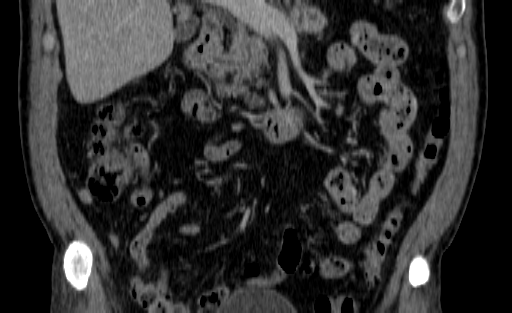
CT, coronal reformat, soft-tissue window (W 450, L 110).
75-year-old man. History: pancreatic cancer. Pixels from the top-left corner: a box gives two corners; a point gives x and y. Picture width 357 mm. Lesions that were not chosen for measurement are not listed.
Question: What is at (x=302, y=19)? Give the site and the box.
Answer: Part of the region outlined for the tumor in the pancreas at the edge of the picture; box x1=290 y1=0 x2=326 y2=33.